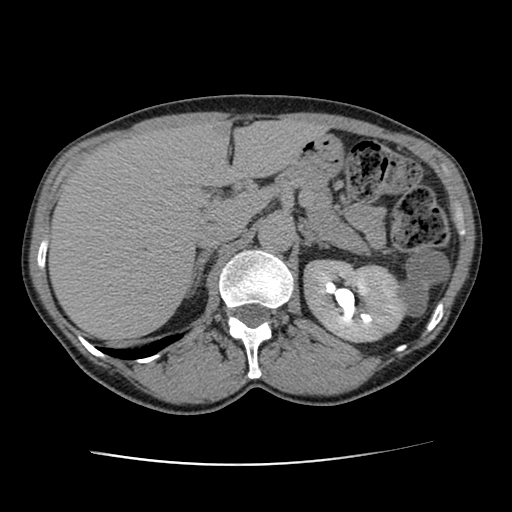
Axial slice of a delayed-phase CT, soft-tissue window.
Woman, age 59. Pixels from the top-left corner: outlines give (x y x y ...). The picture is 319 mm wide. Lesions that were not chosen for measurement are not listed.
- Left renal mass: 44 mm in long axis; outline (431 249 447 258 449 264 448 276 443 281 429 286 425 311 416 316 409 315 398 307 395 293 399 284 407 279 405 264 408 257 416 251)
The left renal mass proved to be clear cell renal cell carcinoma.